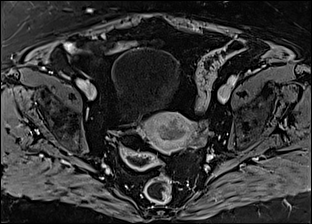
Picture 1: Axial slice of a post-contrast fat-suppressed T1-weighted MRI.
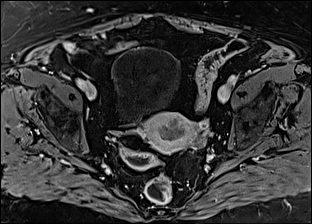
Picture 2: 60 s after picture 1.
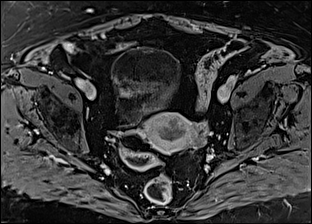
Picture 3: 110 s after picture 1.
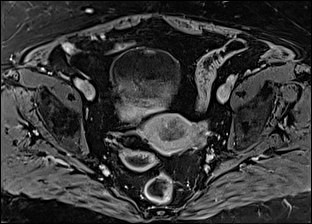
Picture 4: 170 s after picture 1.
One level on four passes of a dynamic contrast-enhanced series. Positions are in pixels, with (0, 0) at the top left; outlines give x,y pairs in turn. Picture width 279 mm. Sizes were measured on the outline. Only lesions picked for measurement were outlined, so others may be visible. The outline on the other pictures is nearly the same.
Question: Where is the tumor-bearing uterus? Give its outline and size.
Answer: Outline (177,113,191,121,198,137,192,145,165,155,149,143,144,133,144,123,157,114), 5.0 cm in long axis.
Tissue diagnosis of the tumor in the uterus: endometrial carcinoma, endometrioid type.